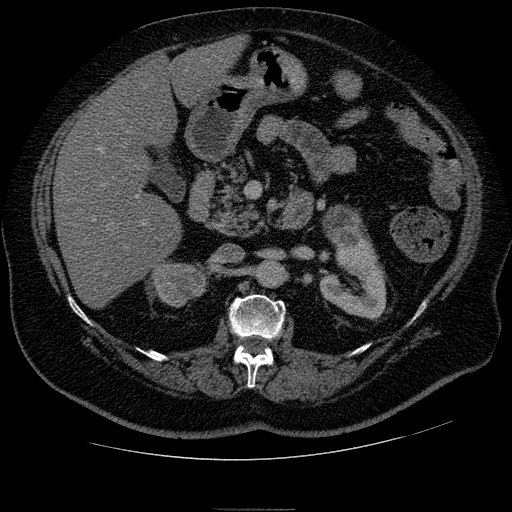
Picture 1: Contrast-enhanced CT, axial slice, soft-tissue window.
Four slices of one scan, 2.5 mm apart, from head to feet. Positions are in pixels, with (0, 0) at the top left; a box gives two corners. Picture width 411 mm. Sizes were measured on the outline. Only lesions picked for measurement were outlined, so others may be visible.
[{"finding": "tumor in the right kidney", "details": "46 × 37 mm", "box": "x1=151 y1=263 x2=206 y2=307"}]
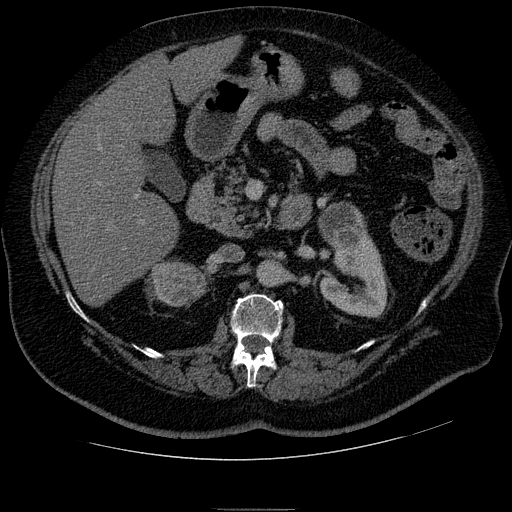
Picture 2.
[{"finding": "tumor in the right kidney", "details": "47 × 37 mm", "box": "x1=152 y1=262 x2=206 y2=307"}]
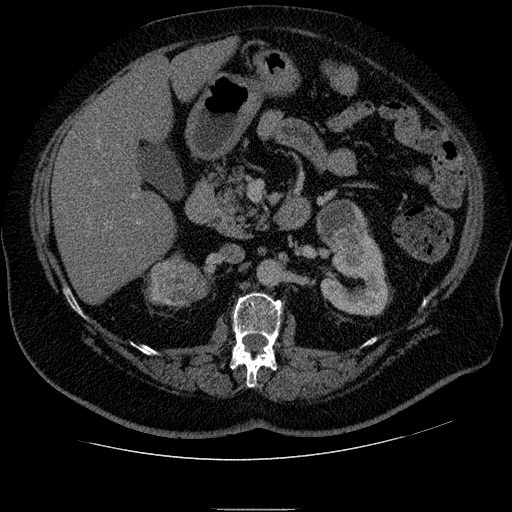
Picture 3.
[{"finding": "tumor in the right kidney", "details": "46 × 37 mm", "box": "x1=154 y1=261 x2=210 y2=307"}]
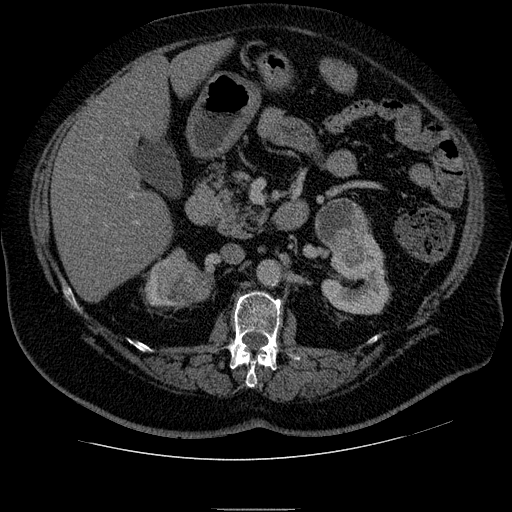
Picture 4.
[{"finding": "tumor in the right kidney", "details": "47 × 38 mm", "box": "x1=156 y1=260 x2=212 y2=307"}]
The tumor in the right kidney proved to be clear cell RCC.